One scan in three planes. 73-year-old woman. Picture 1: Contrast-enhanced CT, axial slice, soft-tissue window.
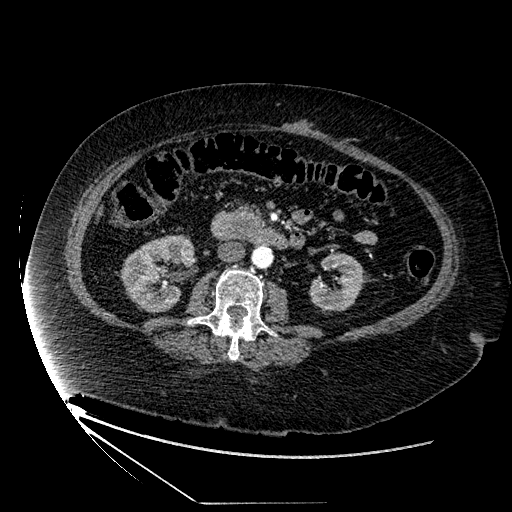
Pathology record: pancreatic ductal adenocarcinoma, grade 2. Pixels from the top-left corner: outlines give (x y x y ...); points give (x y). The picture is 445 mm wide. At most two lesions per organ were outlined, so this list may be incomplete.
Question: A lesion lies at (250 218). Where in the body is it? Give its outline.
Answer: Mass in the head of the pancreas, 35 mm in long axis; outline (233 210 245 210 251 212 261 222 260 234 256 237 248 239 234 238 228 235 224 227 223 223 225 216).
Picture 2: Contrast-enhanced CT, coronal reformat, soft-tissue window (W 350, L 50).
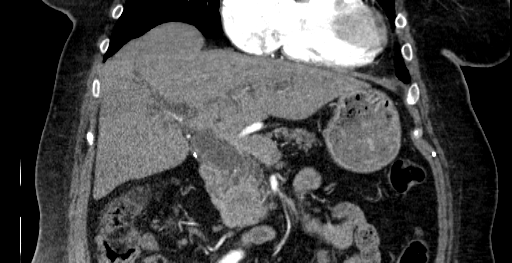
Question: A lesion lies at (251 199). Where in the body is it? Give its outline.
Answer: Mass in the head of the pancreas, 34 × 17 mm; outline (237 191 262 191 261 200 256 209 239 209 224 200 226 197).
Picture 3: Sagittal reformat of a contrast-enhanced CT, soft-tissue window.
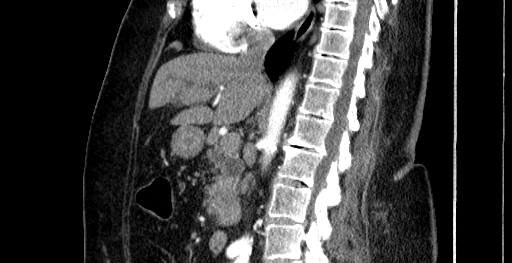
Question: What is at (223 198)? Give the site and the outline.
Answer: Mass in the head of the pancreas, 27 mm in long axis; outline (214 191 234 191 237 194 236 196 239 200 231 209 216 209 209 203 209 195 210 193).
Whole mass in the head of the pancreas: 35 × 27 mm across and 16 mm from top to bottom; volume about 8.1 mL.